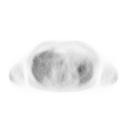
TECHNIQUE: Axial slice of a PET, inverted gray scale from SUV 0 to 5.
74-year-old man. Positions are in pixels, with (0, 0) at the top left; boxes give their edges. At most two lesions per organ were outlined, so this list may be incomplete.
FINDINGS: The picture shows a region outlined for the pancreatic tail mass, mean SUV about 2.2; box (left=77, top=63, right=86, bottom=75).